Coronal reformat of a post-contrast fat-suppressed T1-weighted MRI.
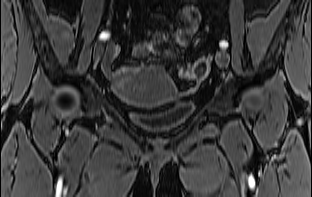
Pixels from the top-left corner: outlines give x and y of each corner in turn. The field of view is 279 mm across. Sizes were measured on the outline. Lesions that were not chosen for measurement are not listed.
The picture shows the uterus with the tumor inside it, 6.0 cm in long axis; <outline>141 65 150 65 166 74 176 85 174 93 178 97 172 102 165 102 153 109 141 109 123 102 112 93 118 84 119 78 124 77 131 69</outline>.
Tissue diagnosis of the tumor in the uterus: endometrioid endometrial carcinoma.